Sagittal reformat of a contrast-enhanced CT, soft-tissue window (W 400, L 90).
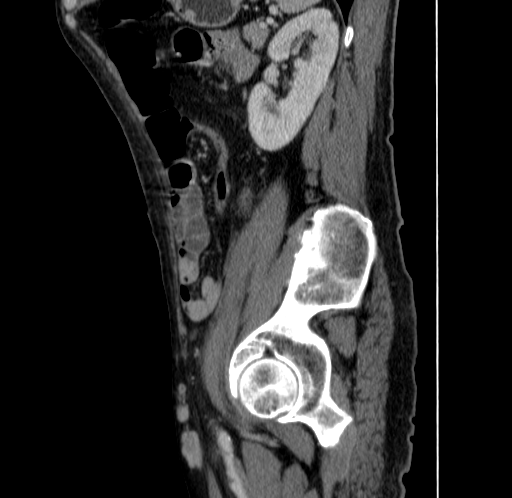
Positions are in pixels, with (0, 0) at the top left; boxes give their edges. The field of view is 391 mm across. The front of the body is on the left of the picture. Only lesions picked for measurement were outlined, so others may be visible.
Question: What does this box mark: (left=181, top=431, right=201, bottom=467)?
Answer: Inguinal lymph node, 15 mm in short axis, averaging 85 HU.